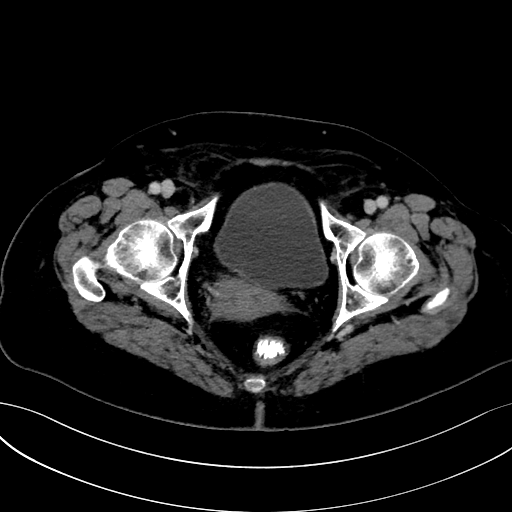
Picture 1: Axial slice of a contrast-enhanced CT (venous phase), soft-tissue window, mean of 3 thin slices.
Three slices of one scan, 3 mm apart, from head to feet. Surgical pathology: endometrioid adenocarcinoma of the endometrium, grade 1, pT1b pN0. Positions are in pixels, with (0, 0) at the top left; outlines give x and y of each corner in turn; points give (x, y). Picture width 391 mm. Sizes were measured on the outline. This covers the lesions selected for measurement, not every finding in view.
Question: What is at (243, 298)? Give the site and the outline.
Answer: Uterus (wall and tumor together), 5.9 × 3.3 cm; <outline>232 278 268 289 283 297 288 303 282 309 250 320 219 318 212 307 220 280</outline>.
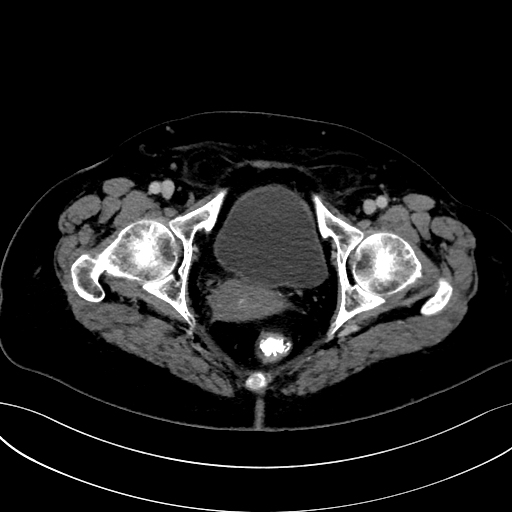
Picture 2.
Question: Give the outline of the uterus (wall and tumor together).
Answer: <outline>236 280 276 293 286 300 288 306 257 319 228 321 214 317 211 300 220 283</outline>, 6.0 × 3.2 cm.
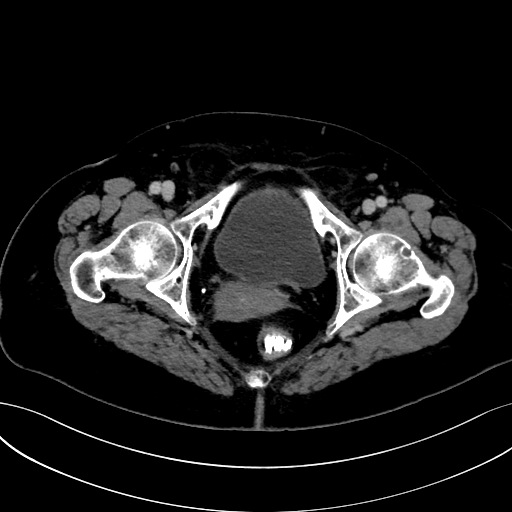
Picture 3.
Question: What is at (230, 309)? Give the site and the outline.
Answer: Uterus (wall and tumor together), 6.0 × 3.1 cm; <outline>237 281 261 287 290 302 287 307 275 313 229 321 216 318 213 298 224 283</outline>.